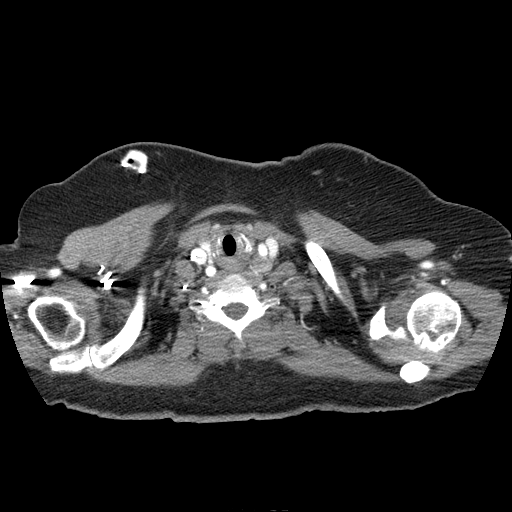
Picture 1: CT, axial slice, soft-tissue window.
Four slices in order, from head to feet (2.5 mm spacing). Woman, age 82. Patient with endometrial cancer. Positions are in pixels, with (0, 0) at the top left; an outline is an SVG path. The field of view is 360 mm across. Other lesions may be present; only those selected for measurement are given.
- Left cervical lymph node: 13 mm in short axis; outline M257 253L267 257L272 265L271 268L259 272L254 271L250 264L253 255Z
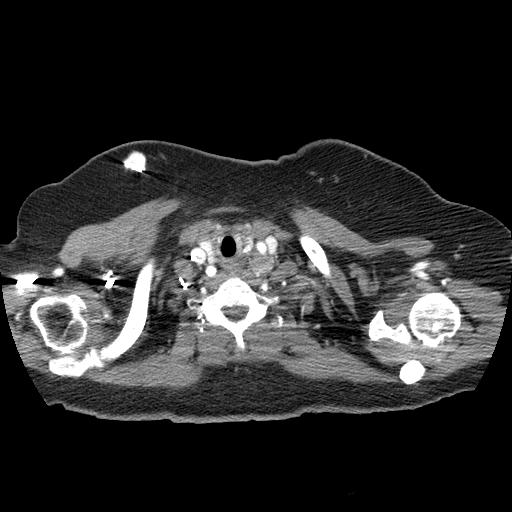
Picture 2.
- Left cervical lymph node: 19 × 16 mm; outline M255 252H260L269 257L275 258V265L268 270L256 273L252 270L250 260L252 254Z
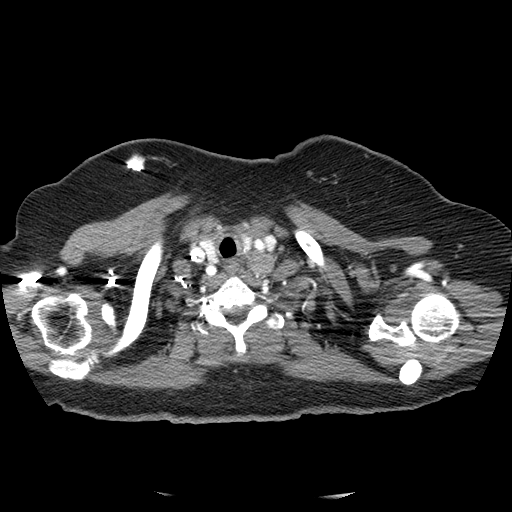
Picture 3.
- Left cervical lymph node: 20 × 16 mm; outline M254 251H259L274 257L275 265L274 268L267 272L254 273L248 267L247 260L251 253Z
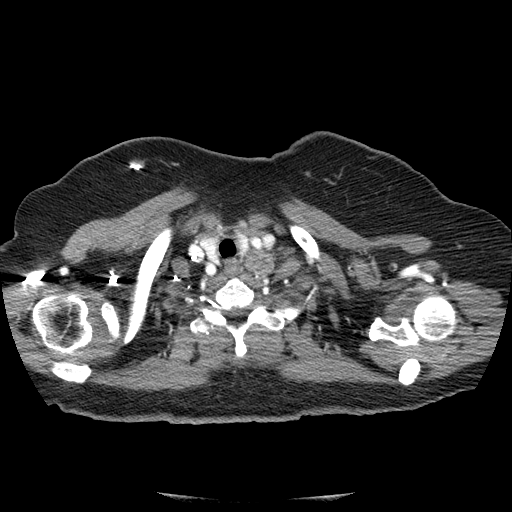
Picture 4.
- Left cervical lymph node: 17 mm in short axis; outline M257 250L271 255L275 263L273 269L266 274H256L246 269L244 261L250 251Z